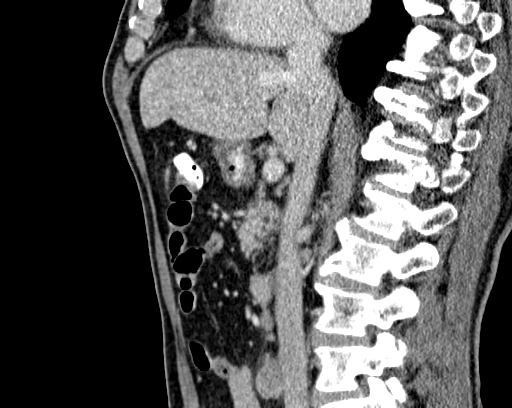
TECHNIQUE: Sagittal reformat of a contrast-enhanced CT (venous phase), soft-tissue window.
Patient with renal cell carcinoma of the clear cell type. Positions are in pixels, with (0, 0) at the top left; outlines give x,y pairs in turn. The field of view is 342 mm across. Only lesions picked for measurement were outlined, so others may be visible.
FINDINGS: The picture shows a para-aortic lymph node, 19 mm in short axis; outline (265,359,276,359,276,362,283,377,282,393,277,398,263,398,256,387,256,374).